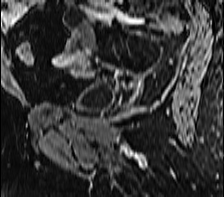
Post-contrast fat-suppressed T1-weighted MRI, sagittal reformat.
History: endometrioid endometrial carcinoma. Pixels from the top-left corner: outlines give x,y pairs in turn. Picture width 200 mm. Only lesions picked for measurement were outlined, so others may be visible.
[{"finding": "edge of the uterus", "details": "33 mm in long axis", "outline": "(56,54,80,54,86,59,87,63,80,71,80,75,78,75,52,64,51,59)"}, {"finding": "region outlined as a left pelvic lymph node", "outline": "(67,7,77,7,84,16,77,28,69,28,62,19,63,13)"}]